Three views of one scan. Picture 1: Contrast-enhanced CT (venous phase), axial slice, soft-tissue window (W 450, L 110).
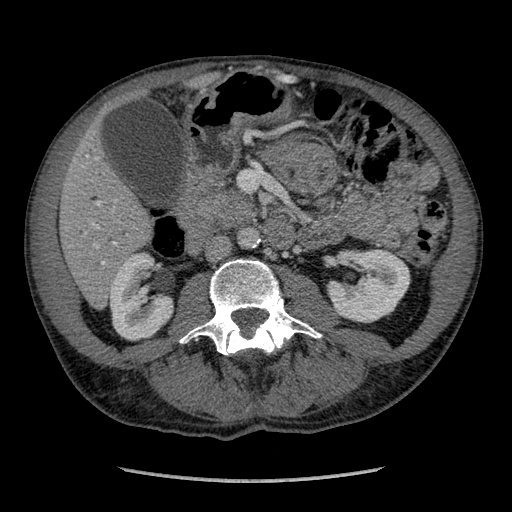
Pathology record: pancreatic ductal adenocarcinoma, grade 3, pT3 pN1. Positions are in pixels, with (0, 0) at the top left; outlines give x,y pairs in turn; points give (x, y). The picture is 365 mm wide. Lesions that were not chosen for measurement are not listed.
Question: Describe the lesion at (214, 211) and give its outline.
Answer: Mass in the head of the pancreas, 44 × 27 mm; outline (228,190,253,199,257,216,248,225,228,229,201,217,198,213,198,203,202,198).
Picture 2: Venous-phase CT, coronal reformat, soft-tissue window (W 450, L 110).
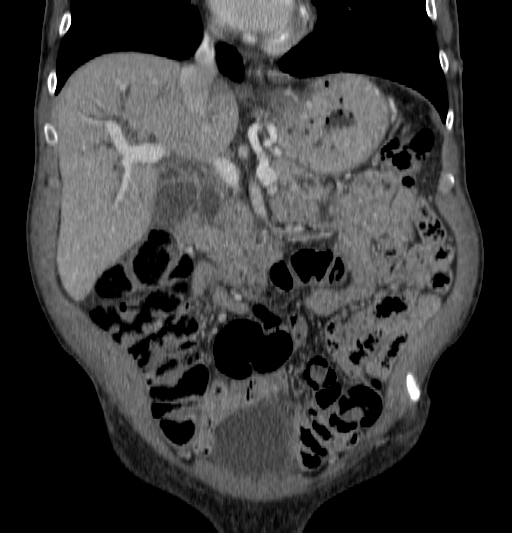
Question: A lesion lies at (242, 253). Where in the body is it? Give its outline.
Answer: Mass in the head of the pancreas, 49 × 43 mm; outline (225,199,241,199,251,208,253,226,257,230,255,254,248,263,221,263,213,253,198,248,204,242,198,231,209,226,213,216,222,209,221,203).
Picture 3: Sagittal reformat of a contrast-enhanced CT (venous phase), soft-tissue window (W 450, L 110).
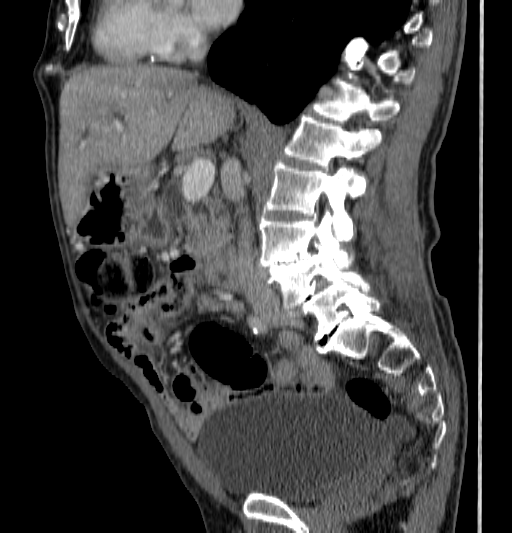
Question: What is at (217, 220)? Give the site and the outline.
Answer: Mass in the head of the pancreas, 48 mm in long axis; outline (206,199,218,199,227,208,229,220,226,225,230,236,225,253,227,262,206,263,199,260,185,242,191,231,188,225,190,214,207,209,201,203).
Whole mass in the head of the pancreas: 44 × 27 × 46 mm (long axis, short axis, height); volume about 28 mL.